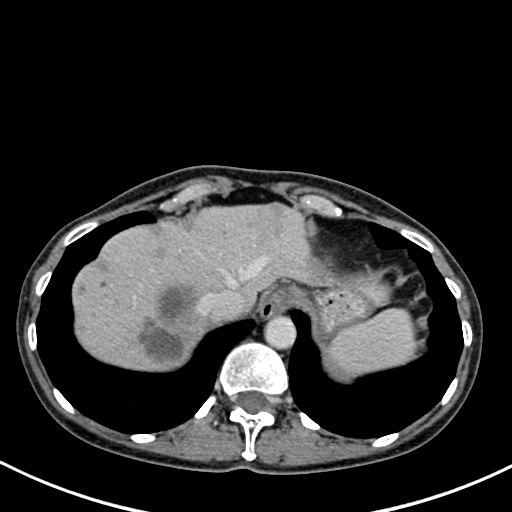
Picture 1: Contrast-enhanced CT, axial slice, soft-tissue window (W 350, L 50).
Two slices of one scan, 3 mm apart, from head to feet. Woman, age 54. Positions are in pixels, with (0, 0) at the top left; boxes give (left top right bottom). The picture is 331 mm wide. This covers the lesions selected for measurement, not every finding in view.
The picture shows a hepatic mass (no. 1), 2.8 × 2.7 cm, averaging 20 HU; box (144 326 185 365). The picture shows a hepatic mass (no. 2), 3.3 × 3.0 cm, averaging 40 HU; box (154 279 198 326).
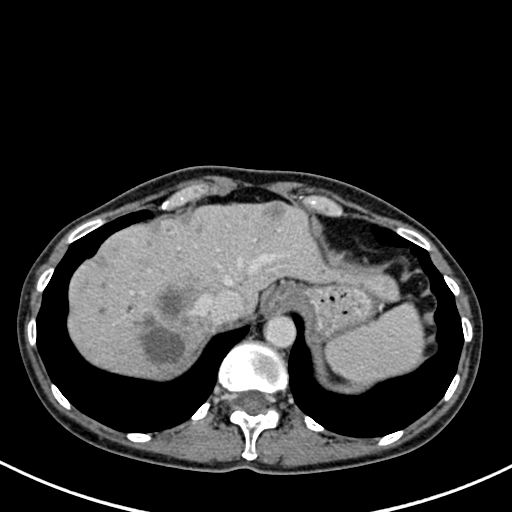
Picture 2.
A hepatic mass (no. 1) is seen (3.0 × 2.7 cm, mean 15 HU); box (142 325 187 366). The picture shows a hepatic mass (no. 2), 2.9 × 2.6 cm, mean 50 HU; box (154 282 195 323).